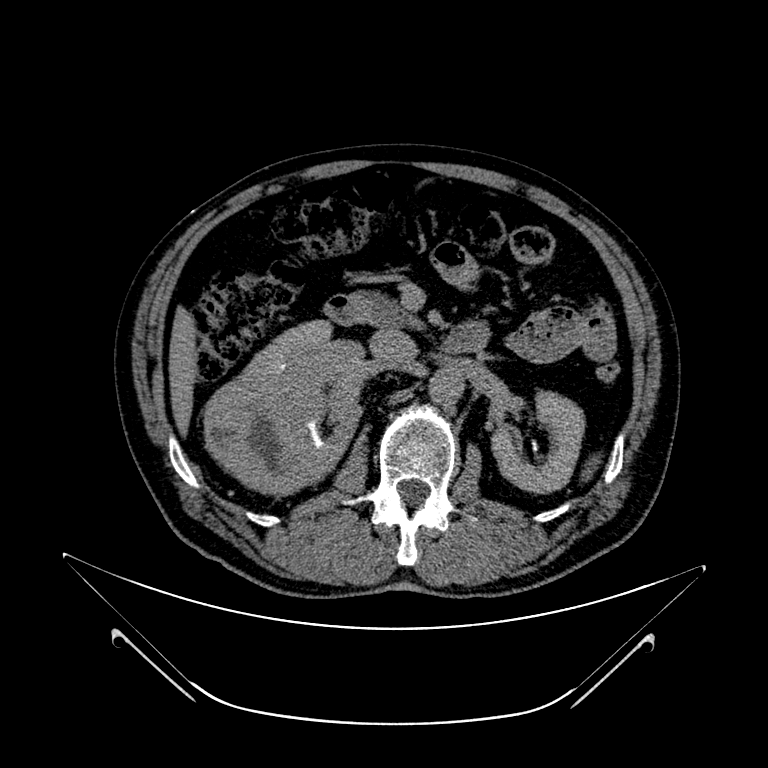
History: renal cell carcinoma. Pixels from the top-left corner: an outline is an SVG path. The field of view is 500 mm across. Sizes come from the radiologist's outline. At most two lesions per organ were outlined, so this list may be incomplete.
[{"finding": "outlined region in the right kidney", "details": "118 mm in long axis", "outline": "M344 340L356 344L362 356V370L355 393L359 409L358 420L348 446L331 473L284 496L260 493L231 474L212 453L207 440L204 411L211 396L243 373L262 349L274 344H317Z"}, {"finding": "edge of the lesion in the left kidney", "details": "11 × 8 mm", "outline": "M554 437H558L562 444L561 450L557 453L552 452L550 449V440Z"}]
Axial slice of a contrast-enhanced CT (delayed phase), soft-tissue window, mean of 3 thin slices.